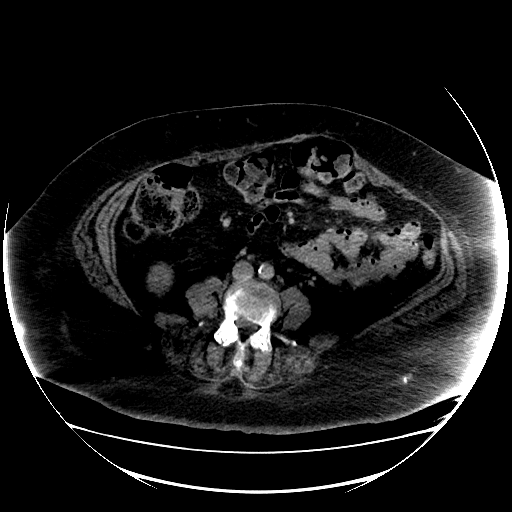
Picture 1: Contrast-enhanced CT, axial slice, soft-tissue window (W 300, L 70).
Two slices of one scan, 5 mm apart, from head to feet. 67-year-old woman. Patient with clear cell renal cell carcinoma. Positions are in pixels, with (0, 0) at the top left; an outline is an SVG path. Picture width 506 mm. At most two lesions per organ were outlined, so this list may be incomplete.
A mass in the right kidney is seen (33 × 28 mm); outline M159 261L166 264L173 270L174 281L171 289L161 293H154L149 291L146 286V275L149 267Z.
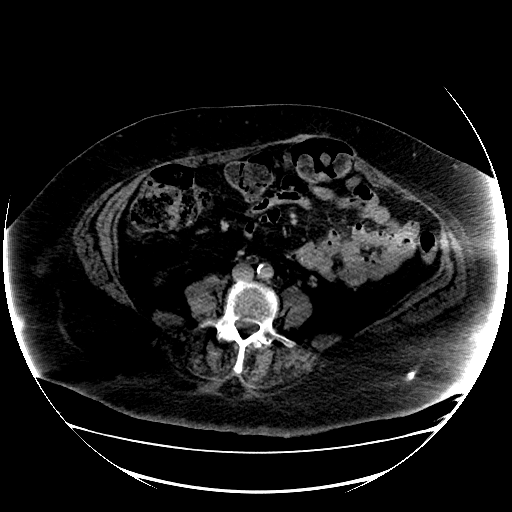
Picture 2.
Edge of the mass in the right kidney: 19 mm in long axis; outline M156 271L166 272L167 277L163 284L153 285L152 277Z.